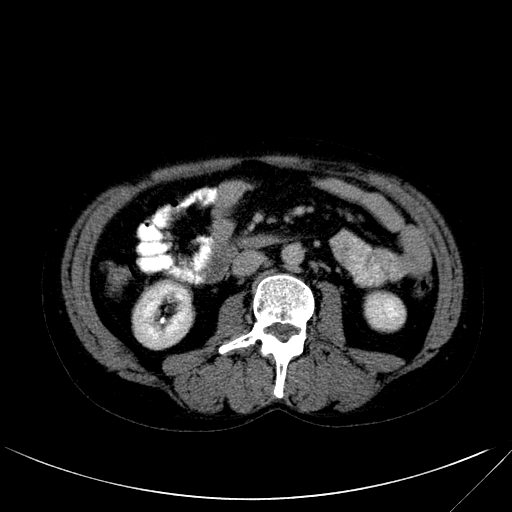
Contrast-enhanced CT, axial slice, soft-tissue window.
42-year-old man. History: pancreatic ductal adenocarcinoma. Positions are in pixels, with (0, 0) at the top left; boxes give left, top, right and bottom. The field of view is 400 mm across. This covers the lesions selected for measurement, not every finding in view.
[{"finding": "retroperitoneal lymph node", "details": "0.5 cm in short axis", "box": "<box>262 260 273 267</box>"}]